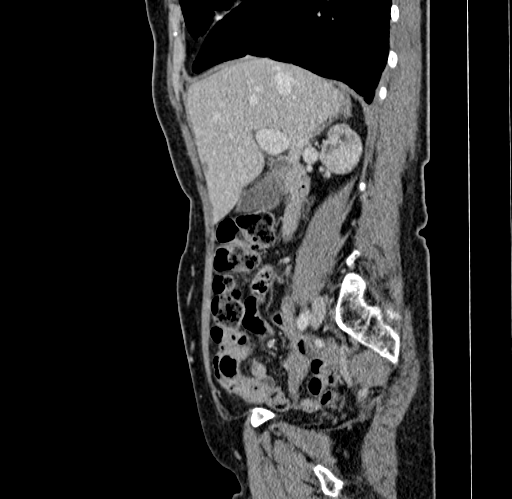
Contrast-enhanced CT (venous phase), sagittal reformat, soft-tissue window (W 350, L 50).
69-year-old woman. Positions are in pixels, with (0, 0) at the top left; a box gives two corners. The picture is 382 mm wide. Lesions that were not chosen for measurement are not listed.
A tumor in the right kidney is seen (3.8 × 3.0 cm, mean 95 HU); box x1=320 y1=123 x2=362 y2=173.
Pathology of the tumor in the right kidney: clear cell renal cell carcinoma.